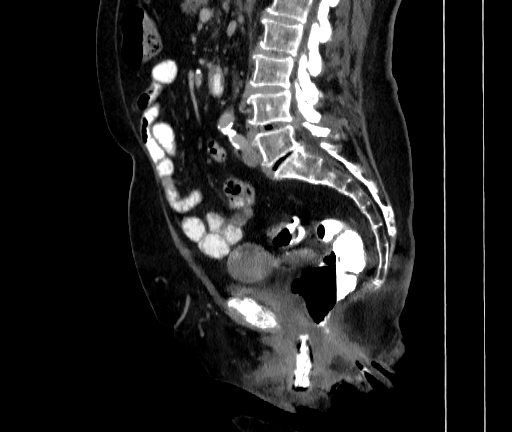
Contrast-enhanced CT (venous phase), sagittal reformat, soft-tissue window (W 400, L 90).
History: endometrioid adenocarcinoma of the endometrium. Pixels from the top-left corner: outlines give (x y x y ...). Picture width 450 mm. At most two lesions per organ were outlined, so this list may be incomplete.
The tumor-bearing uterus is seen (8.1 cm in long axis, mean 55 HU); outline (246 242 257 244 276 258 297 249 311 249 318 257 309 262 280 263 261 281 238 281 227 269 229 253).